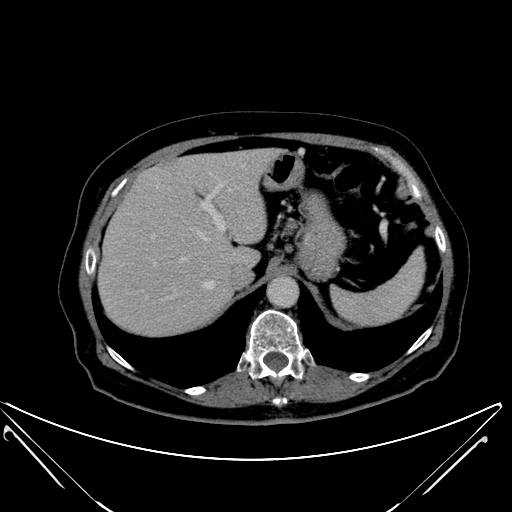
Picture 1: Axial slice of a contrast-enhanced CT, soft-tissue window (W 300, L 70), mean of 3 thin slices.
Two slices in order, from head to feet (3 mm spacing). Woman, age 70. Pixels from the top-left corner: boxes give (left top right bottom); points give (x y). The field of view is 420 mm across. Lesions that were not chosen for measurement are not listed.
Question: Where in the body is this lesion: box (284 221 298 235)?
Answer: Perigastric lymph node, 10 mm in short axis, about 35 HU.
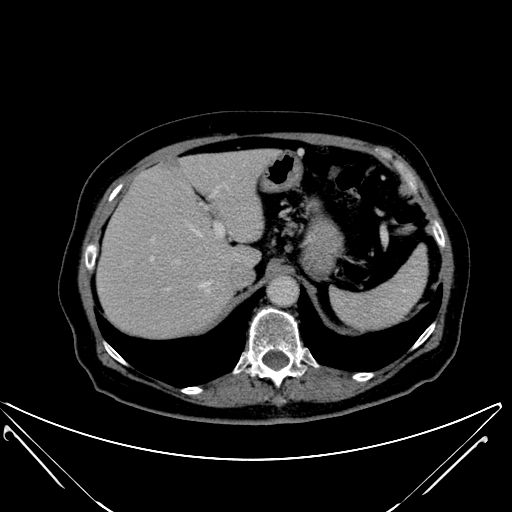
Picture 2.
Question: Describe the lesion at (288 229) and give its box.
Answer: Perigastric lymph node, 12 × 10 mm, averaging 30 HU; box (285 222 297 235).